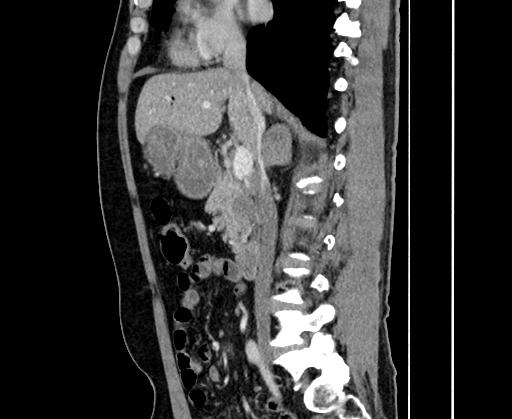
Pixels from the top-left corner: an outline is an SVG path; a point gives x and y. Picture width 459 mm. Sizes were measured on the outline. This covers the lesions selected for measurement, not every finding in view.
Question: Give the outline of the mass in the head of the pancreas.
Answer: Outline M243 194L259 205L258 206V213L251 222L239 221L238 217L232 212V204L228 197L229 195Z, 31 × 22 mm, averaging 55 HU.
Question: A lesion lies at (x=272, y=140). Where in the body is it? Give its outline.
Answer: Mass in the right adrenal gland, 38 × 27 mm, mean 60 HU; outline M278 124H282L287 128L290 138V157L287 164H273L264 160L261 148L262 139L266 131Z.
The mass in the head of the pancreas proved to be ductal adenocarcinoma of the pancreas.
Contrast-enhanced CT, sagittal reformat, soft-tissue window (W 350, L 50).